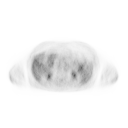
Axial slice of a PET, inverted gray scale from SUV 0 to 5.
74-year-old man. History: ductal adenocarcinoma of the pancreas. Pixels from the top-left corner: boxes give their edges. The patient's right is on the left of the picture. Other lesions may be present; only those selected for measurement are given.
[{"finding": "region outlined for the pancreatic tail mass", "details": "mean SUV about 2.2", "box": "(left=77, top=64, right=83, bottom=71)"}]